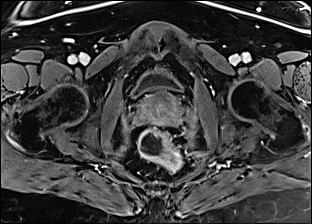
TECHNIQUE: Post-contrast fat-suppressed T1-weighted MRI, axial slice.
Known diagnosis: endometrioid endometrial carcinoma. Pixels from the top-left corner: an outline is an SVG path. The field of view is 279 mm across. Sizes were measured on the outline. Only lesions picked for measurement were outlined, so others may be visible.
FINDINGS: The picture shows the outer part of the uterus, 34 × 28 mm; outline M160 92L172 94L176 100V111L170 120L154 122L144 119L142 114V105L149 95Z.